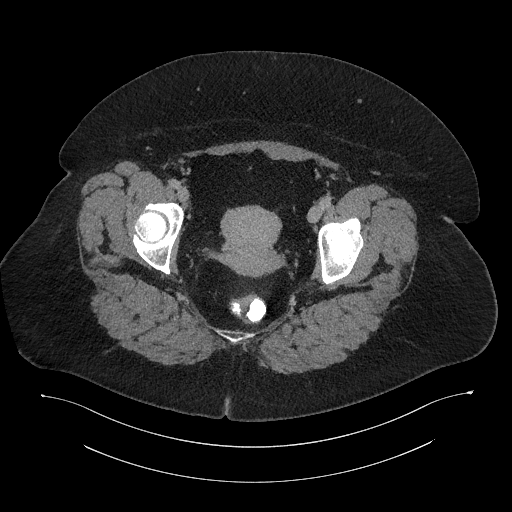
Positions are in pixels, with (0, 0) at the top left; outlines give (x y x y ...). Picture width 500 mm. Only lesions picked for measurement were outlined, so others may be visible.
Uterus with the tumor inside it: 7.3 × 7.0 cm, mean 65 HU; outline (258 206 278 215 281 227 273 249 279 257 279 262 274 269 259 276 241 274 224 264 223 257 226 241 221 228 221 220 224 213 233 208).
The tumor in the uterus proved to be endometrioid endometrial carcinoma.
Axial slice of a contrast-enhanced CT (venous phase), soft-tissue window (W 400, L 50).